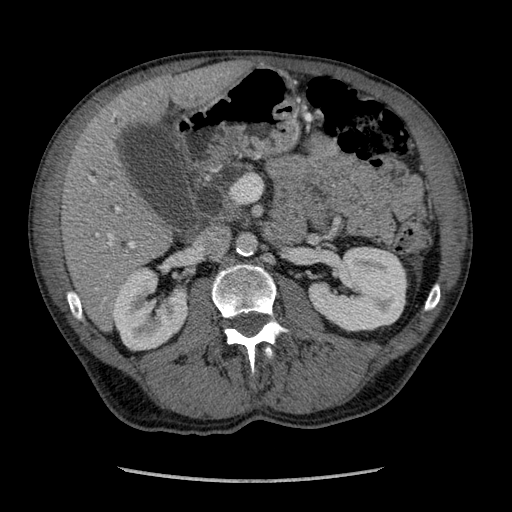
Picture 1: Axial slice of a contrast-enhanced CT (venous phase), soft-tissue window (W 450, L 110).
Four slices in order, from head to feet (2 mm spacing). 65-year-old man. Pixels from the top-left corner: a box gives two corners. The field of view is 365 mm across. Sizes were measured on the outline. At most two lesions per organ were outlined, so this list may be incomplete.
The outer part of the pancreatic head mass is seen (15 mm in long axis); box x1=224 y1=204 x2=243 y2=219.
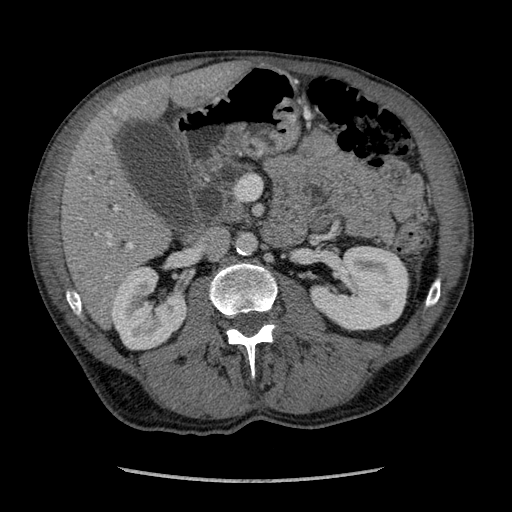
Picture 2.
The outer part of the pancreatic head mass is seen (19 × 16 mm); box x1=220 y1=201 x2=245 y2=222.
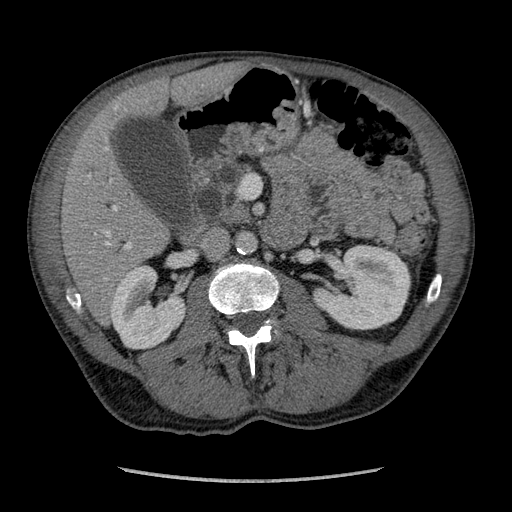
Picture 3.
The picture shows the edge of the pancreatic head mass, 21 × 16 mm; box x1=220 y1=201 x2=248 y2=224.
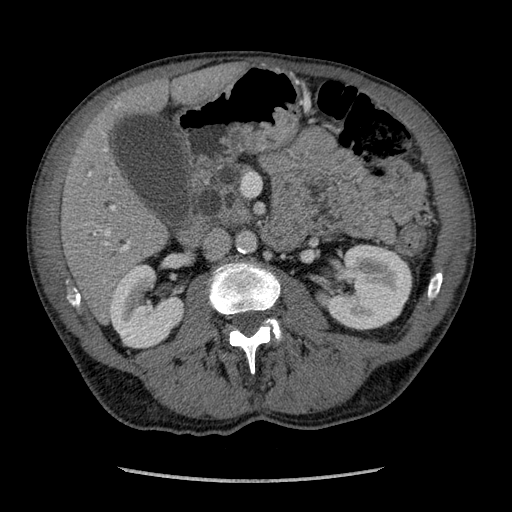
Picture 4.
Pancreatic head mass: 23 mm in long axis; box x1=221 y1=200 x2=251 y2=227.
The pancreatic head mass proved to be ductal adenocarcinoma of the pancreas.